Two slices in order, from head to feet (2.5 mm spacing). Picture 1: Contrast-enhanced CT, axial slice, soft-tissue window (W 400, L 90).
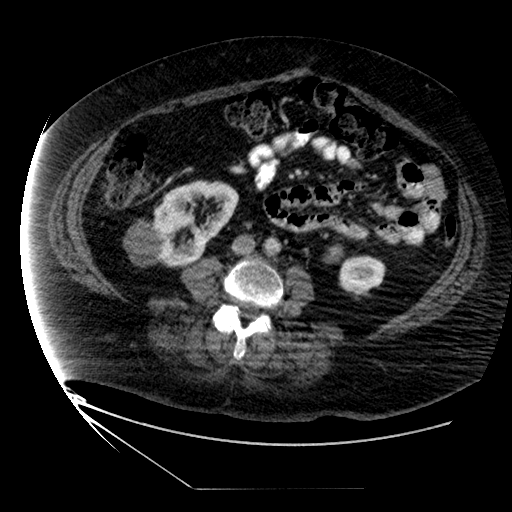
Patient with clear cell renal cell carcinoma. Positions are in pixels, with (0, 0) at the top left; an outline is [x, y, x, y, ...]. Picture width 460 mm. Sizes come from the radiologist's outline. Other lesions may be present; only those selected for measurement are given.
| Finding | Details | Position |
|---|---|---|
| Right renal mass | 4.5 × 3.5 cm, mean 55 HU | outline [139, 218, 148, 219, 156, 228, 161, 238, 161, 248, 158, 260, 153, 265, 147, 267, 141, 267, 133, 264, 123, 247, 125, 232, 134, 220] |
| Outer part of the tumor in the left kidney | 2.2 × 1.6 cm | outline [334, 244, 341, 245, 343, 249, 343, 255, 339, 262, 336, 263, 328, 263, 323, 261, 322, 257, 323, 252, 328, 246] |
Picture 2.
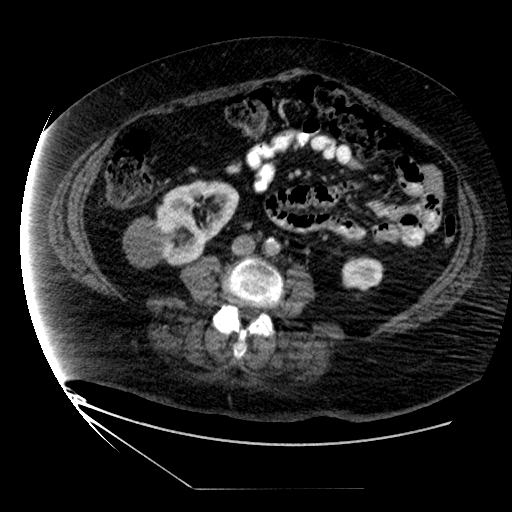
- Right renal mass: 4.8 × 3.8 cm, mean 60 HU; outline [143, 216, 153, 219, 164, 236, 164, 248, 160, 259, 146, 268, 135, 266, 129, 262, 122, 242, 127, 226]